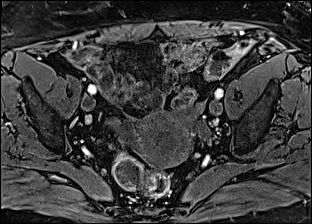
Picture 1: Post-contrast fat-suppressed T1-weighted MRI, axial slice.
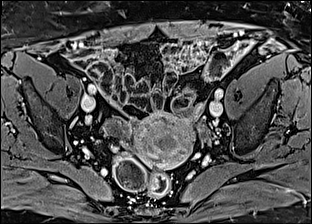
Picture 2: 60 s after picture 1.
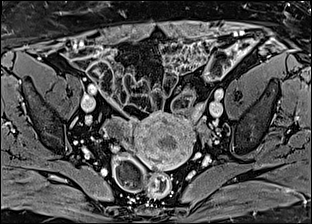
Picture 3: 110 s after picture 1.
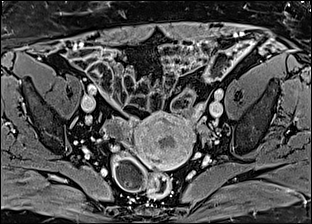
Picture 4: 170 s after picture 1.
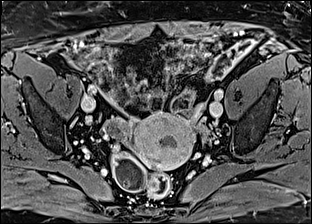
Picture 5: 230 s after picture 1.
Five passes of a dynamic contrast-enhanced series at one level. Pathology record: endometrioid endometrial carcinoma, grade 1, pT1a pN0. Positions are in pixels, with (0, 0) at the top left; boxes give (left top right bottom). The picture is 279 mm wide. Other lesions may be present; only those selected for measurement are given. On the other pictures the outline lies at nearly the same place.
- Tumor-bearing uterus: 58 × 52 mm; box (130 112 194 170)
Compared with picture 1, the tumor-bearing uterus has a signal of 1.8× on picture 2, 2.0× on picture 3, 2.0× on picture 4 and 2.0× on picture 5.